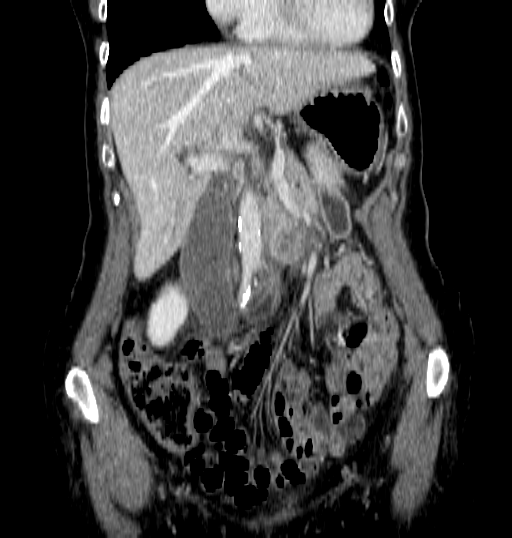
Contrast-enhanced CT, coronal reformat, soft-tissue window (W 300, L 70).
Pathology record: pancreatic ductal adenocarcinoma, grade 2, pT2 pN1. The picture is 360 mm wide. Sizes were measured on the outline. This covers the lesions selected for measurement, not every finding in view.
- Pancreatic mass (part 1 of 2): 53 mm in long axis
- Pancreatic mass (part 2 of 2): 21 × 12 mm